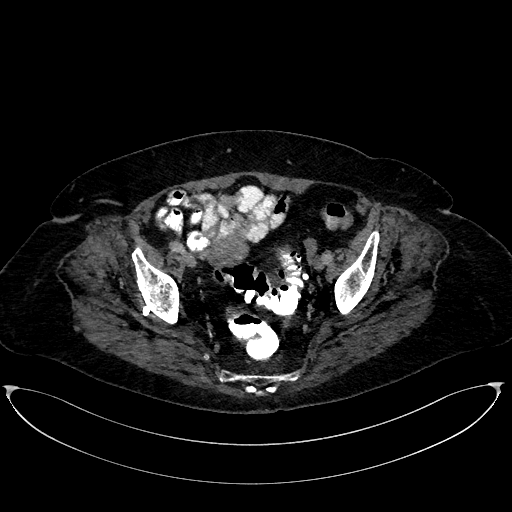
Picture 1: Axial slice of a venous-phase CT, soft-tissue window.
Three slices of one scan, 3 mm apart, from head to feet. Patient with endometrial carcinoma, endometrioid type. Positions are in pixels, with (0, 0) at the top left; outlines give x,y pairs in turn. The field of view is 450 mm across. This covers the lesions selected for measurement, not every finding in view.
FINDINGS: The picture shows the edge of the uterus, 37 mm in long axis; outline (234,236,241,238,246,242,248,251,245,259,241,261,225,261,215,265,212,265,209,262,210,252,217,243,222,240).
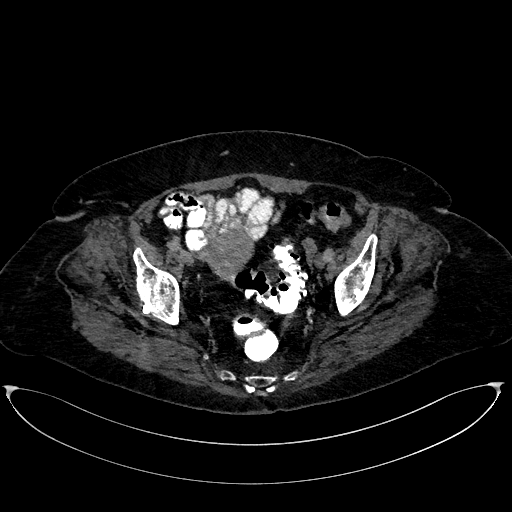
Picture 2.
FINDINGS: The picture shows the edge of the uterus, 48 mm in long axis; outline (231,232,242,233,252,242,251,252,229,278,222,278,201,259,201,252,221,236).
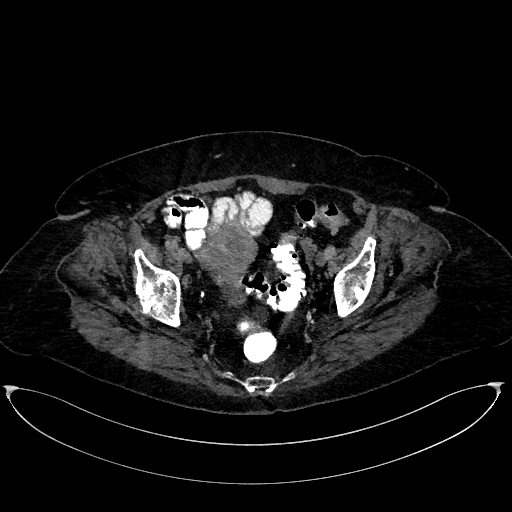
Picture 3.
FINDINGS: Tumor-bearing uterus: 73 × 55 mm; outline (230,223,237,224,250,234,258,248,254,260,246,266,239,280,243,301,236,305,230,303,228,296,198,264,196,257,209,232).